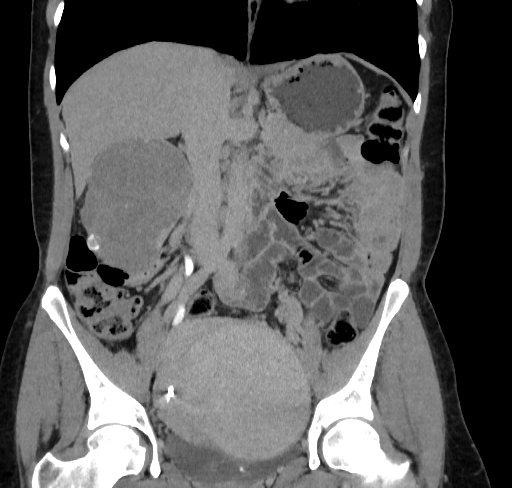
Coronal reformat of a contrast-enhanced CT (delayed phase), soft-tissue window (W 350, L 50).
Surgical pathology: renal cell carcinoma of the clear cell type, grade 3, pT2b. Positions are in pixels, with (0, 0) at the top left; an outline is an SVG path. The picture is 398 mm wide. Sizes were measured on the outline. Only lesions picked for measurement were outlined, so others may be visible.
Edge of the right renal lesion: 12 × 11 mm; outline M90 235L96 236L100 241L99 246L96 249H90L86 243L88 236Z. A tumor in the right kidney is seen (108 mm in long axis); outline M128 136H157L170 142L182 153L192 179L189 203L167 234L157 243L158 252L154 260L142 269H124L103 263L96 252L101 246L102 241L88 227L96 215L93 212L90 202L87 199L90 168L103 148L111 142Z.